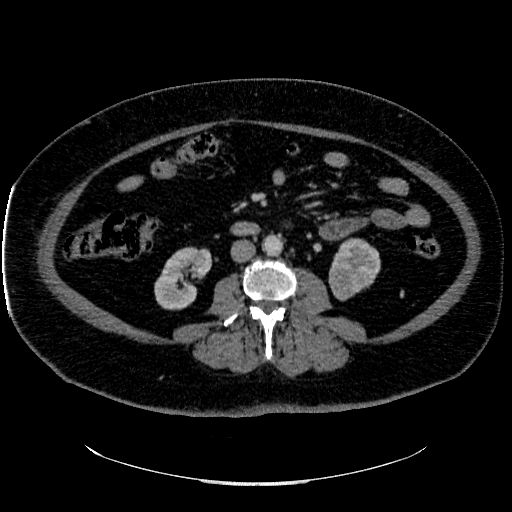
Picture 1: Venous-phase CT, axial slice, soft-tissue window (W 360, L 60).
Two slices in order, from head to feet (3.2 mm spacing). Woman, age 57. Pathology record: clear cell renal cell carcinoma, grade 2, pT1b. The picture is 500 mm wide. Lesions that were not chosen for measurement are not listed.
- Mass in the left kidney: 37 × 30 mm, mean 60 HU
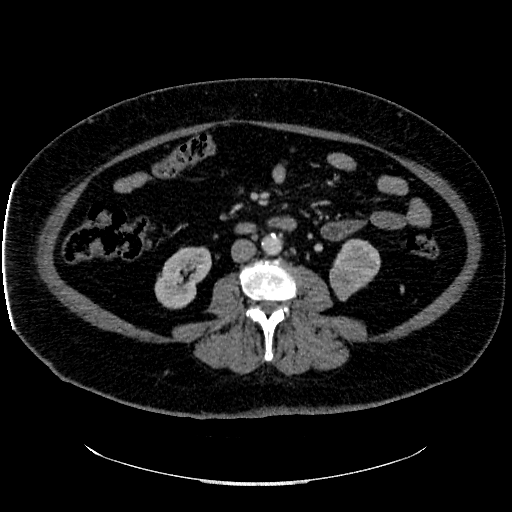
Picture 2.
- Mass in the left kidney: 34 × 30 mm, about 60 HU